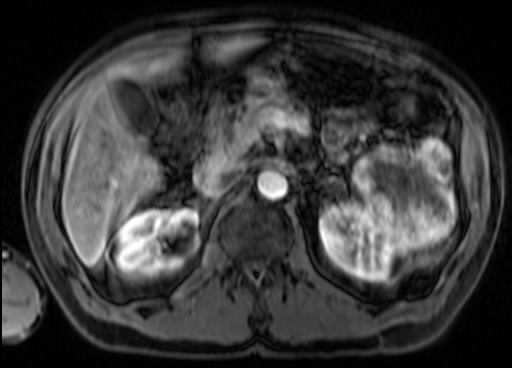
Picture 1: Post-contrast fat-suppressed T1-weighted MRI, axial slice.
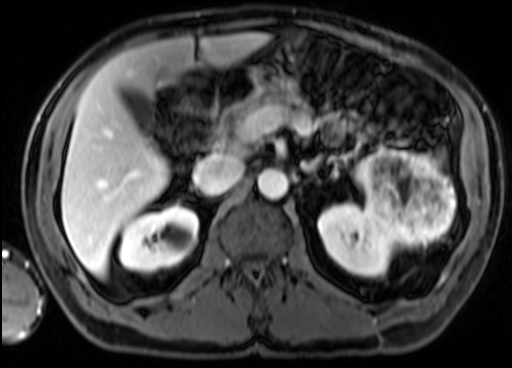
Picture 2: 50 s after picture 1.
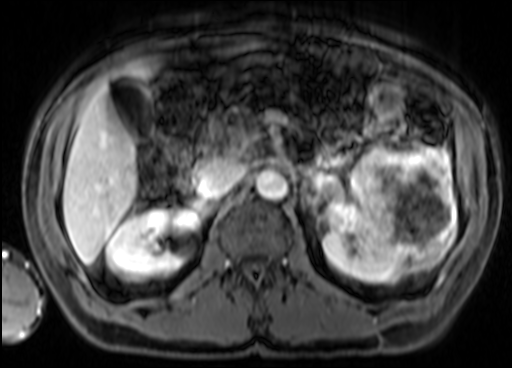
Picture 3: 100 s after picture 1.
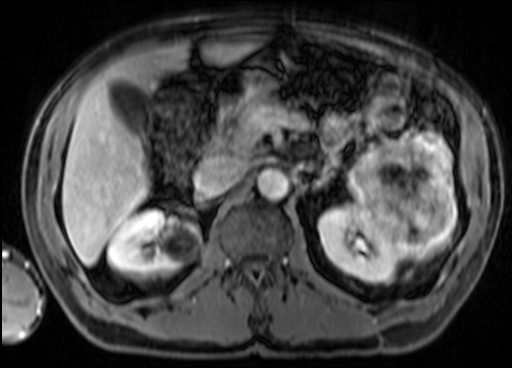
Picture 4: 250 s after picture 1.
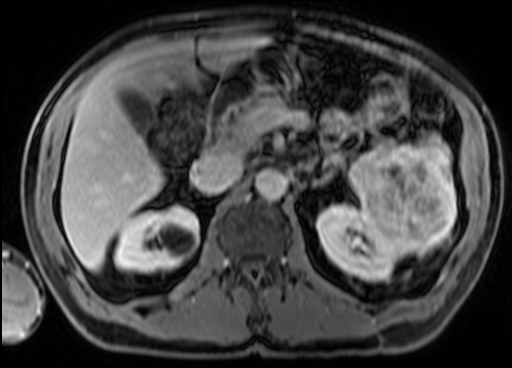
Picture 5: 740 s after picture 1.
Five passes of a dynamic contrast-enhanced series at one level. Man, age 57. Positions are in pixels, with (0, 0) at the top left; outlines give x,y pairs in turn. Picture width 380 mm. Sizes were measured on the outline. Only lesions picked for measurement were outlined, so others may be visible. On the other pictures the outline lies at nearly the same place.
Mass in the left kidney: 88 mm in long axis; outline (398,141,431,146,443,157,453,182,454,211,445,235,430,246,414,251,394,249,363,218,359,198,349,186,347,174,357,155,377,142).
Tissue diagnosis of the mass in the left kidney: renal cell carcinoma of the clear cell type.